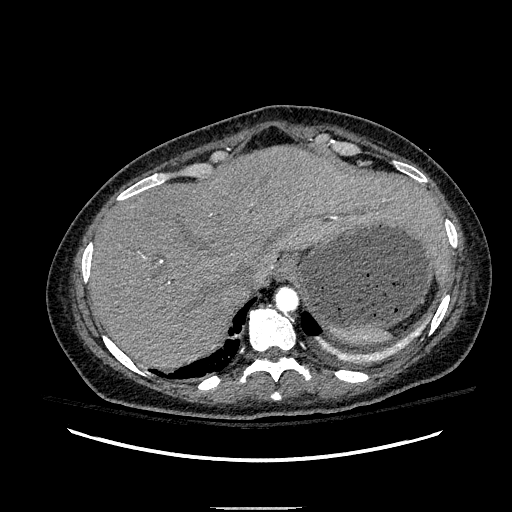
Picture 1: Axial slice of a contrast-enhanced CT, soft-tissue window (W 350, L 50).
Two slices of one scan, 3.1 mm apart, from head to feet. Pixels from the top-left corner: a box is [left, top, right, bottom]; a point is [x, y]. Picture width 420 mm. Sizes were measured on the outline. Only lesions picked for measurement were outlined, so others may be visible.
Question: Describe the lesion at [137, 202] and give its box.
Answer: Outer part of the lesion in the liver, 10 mm in long axis; box [128, 196, 139, 205].
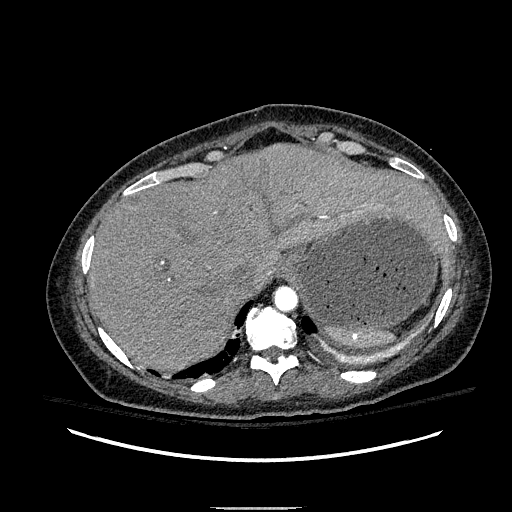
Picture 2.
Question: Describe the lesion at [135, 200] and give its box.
Answer: Lesion in the liver, 14 mm in long axis; box [125, 194, 140, 207].